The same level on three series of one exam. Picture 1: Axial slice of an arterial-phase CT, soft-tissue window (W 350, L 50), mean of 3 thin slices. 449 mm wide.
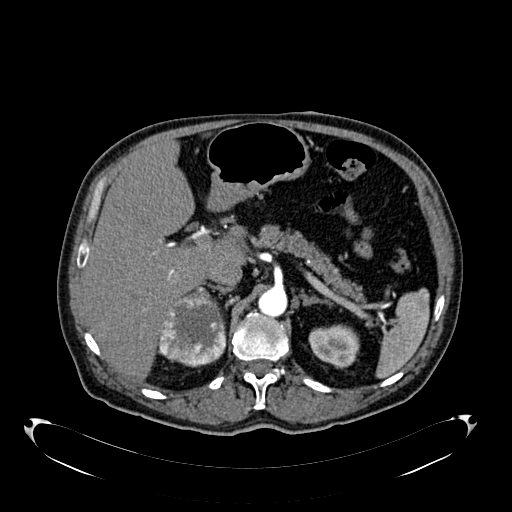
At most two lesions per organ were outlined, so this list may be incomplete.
FINDINGS: A tumor in the right kidney is seen (6.8 cm in long axis, averaging 55 HU).
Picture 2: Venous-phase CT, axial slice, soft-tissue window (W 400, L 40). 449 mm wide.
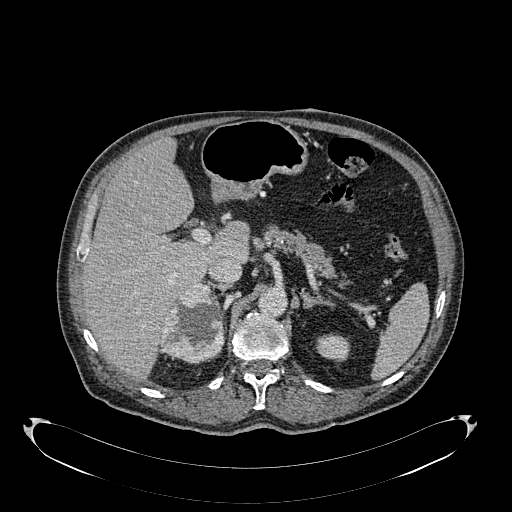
FINDINGS: A tumor in the right kidney is seen (6.9 × 5.6 cm, averaging 70 HU).
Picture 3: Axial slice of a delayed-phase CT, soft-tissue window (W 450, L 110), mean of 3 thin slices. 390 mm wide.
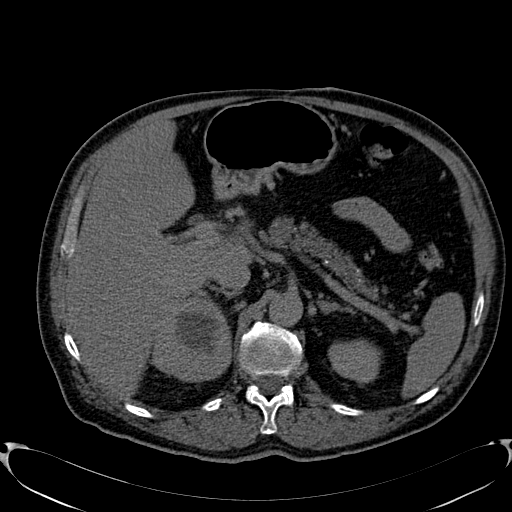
FINDINGS: Tumor in the right kidney: 6.8 × 6.3 cm, about 50 HU.
Mean attenuation of the tumor in the right kidney: 55 HU on picture 1 (arterial phase), 70 HU on picture 2 (venous phase) and 50 HU on picture 3 (delayed phase).
IMPRESSION: Tissue diagnosis of the tumor in the right kidney: clear cell renal cell carcinoma.